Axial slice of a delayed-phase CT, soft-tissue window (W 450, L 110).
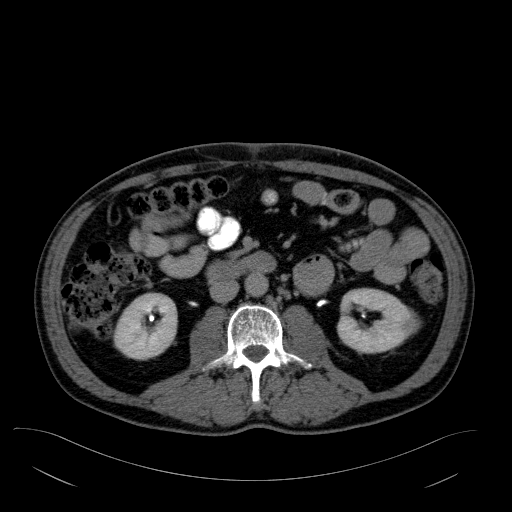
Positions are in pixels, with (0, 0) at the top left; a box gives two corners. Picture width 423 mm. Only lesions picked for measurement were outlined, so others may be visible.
The edge of the left renal mass is seen (16 × 15 mm); box x1=402 y1=316 x2=420 y2=332.